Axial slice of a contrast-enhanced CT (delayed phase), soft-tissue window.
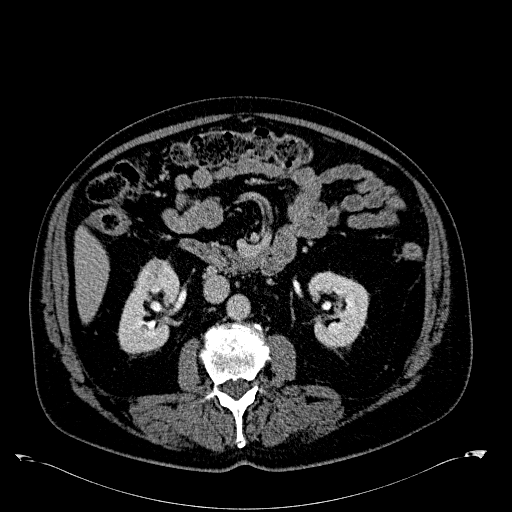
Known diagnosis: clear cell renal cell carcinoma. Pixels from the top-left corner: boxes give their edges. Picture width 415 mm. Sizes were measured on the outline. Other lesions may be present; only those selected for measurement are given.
Measured lesion:
- Outer part of the mass in the right kidney: 2.5 × 2.0 cm; box (left=141, top=262, right=171, bottom=287)